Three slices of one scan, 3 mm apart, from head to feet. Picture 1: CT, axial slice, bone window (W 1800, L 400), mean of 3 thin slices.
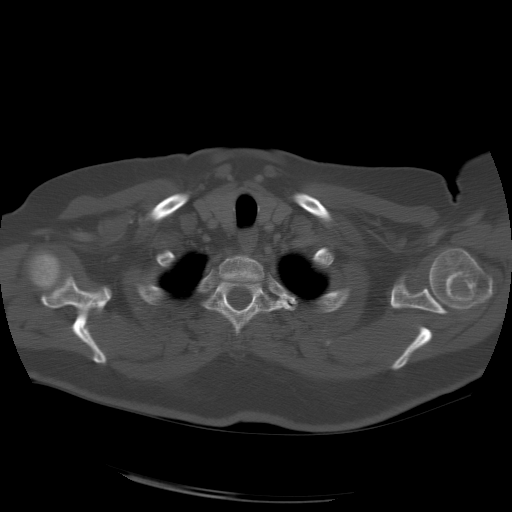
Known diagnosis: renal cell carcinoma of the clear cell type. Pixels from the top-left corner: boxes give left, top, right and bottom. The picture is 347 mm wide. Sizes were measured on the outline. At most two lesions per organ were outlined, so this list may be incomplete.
- Lesion in the left humerus: 2.1 cm in long axis; <box>448 271 474 300</box>
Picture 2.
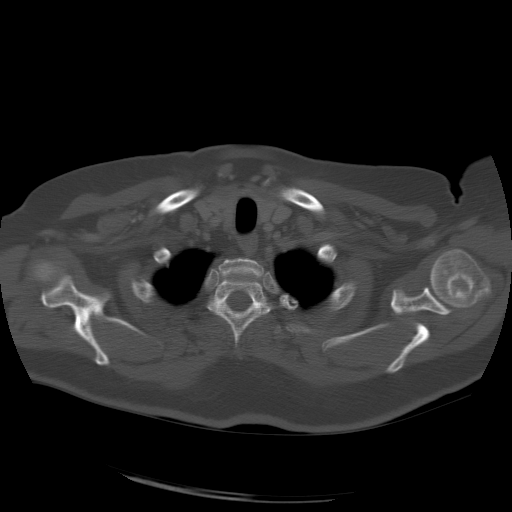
- Lesion in the left humerus: 1.8 × 1.7 cm; <box>448 273 472 298</box>
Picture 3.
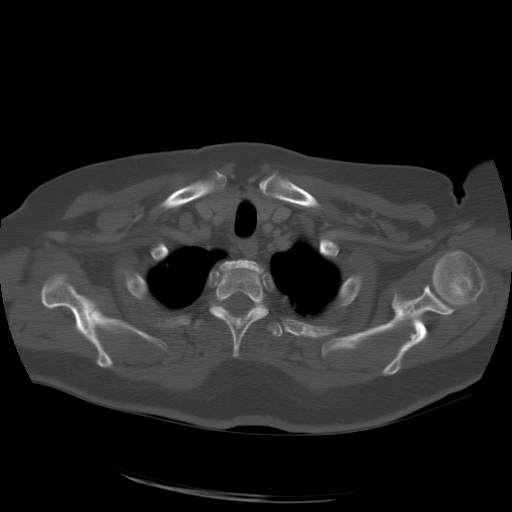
- Outer part of the lesion in the left humerus: 1.4 × 1.1 cm; <box>453 276 469 296</box>